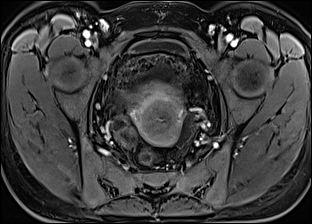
Picture 1: Post-contrast fat-suppressed T1-weighted MRI, oblique axial slice.
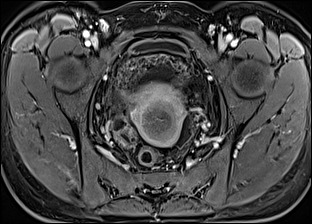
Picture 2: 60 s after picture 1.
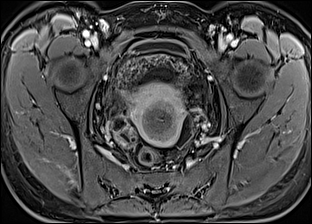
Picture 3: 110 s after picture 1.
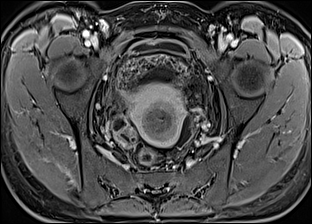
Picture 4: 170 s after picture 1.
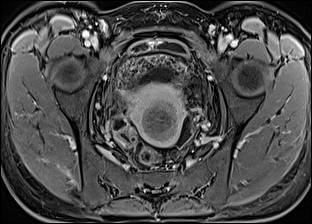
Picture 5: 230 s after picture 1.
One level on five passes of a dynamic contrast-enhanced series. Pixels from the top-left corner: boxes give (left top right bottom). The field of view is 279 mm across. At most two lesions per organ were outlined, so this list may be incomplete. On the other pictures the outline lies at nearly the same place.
[{"finding": "uterus (wall and tumor together)", "details": "5.9 × 5.0 cm", "box": "(130 83 184 147)"}]
The tumor in the uterus proved to be endometrioid adenocarcinoma of the endometrium.